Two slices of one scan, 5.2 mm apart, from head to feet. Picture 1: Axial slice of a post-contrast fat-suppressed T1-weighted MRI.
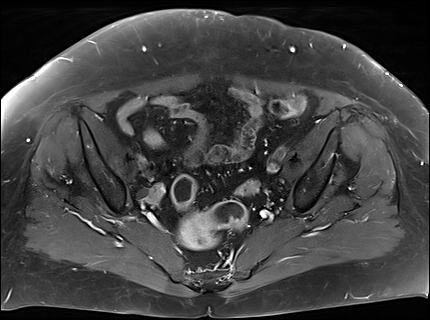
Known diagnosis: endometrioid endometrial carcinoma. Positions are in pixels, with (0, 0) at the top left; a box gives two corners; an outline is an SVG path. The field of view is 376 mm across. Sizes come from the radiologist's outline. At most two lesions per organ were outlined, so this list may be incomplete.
The edge of the tumor in the uterus is seen (1.0 cm in long axis); box x1=196 y1=235 x2=204 y2=245.
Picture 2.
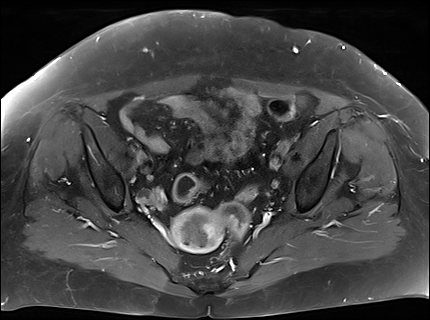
Tumor in the uterus: 3.3 × 2.8 cm; outline M197 212L206 214L208 219V222L202 226L207 236V244L204 247L195 244L186 245L183 244L181 240L180 232L183 223L189 215Z.